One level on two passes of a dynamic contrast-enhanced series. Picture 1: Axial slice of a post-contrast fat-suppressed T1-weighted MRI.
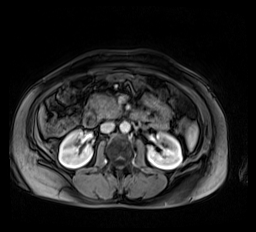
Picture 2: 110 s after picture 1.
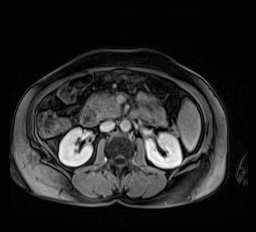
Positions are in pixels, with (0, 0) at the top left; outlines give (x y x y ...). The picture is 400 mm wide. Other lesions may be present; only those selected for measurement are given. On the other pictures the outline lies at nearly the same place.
A pancreatic mass is seen (54 × 38 mm); outline (96 95 112 96 120 111 119 116 102 118 99 117 89 104 90 97).